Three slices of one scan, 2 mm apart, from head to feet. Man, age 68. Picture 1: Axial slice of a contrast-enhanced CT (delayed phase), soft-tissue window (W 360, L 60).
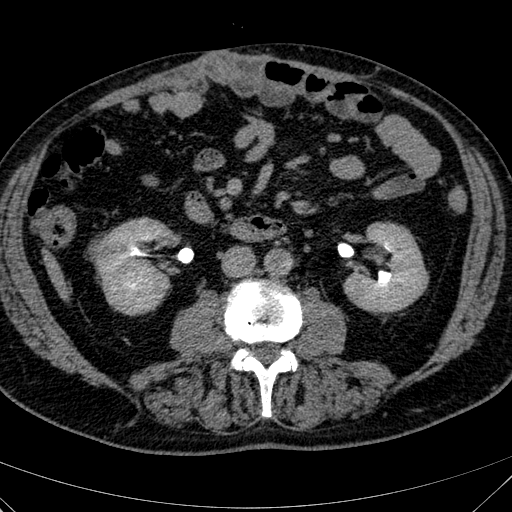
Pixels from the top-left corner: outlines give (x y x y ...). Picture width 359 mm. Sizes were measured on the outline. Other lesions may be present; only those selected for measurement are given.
[{"finding": "edge of the right renal mass", "details": "16 × 16 mm", "outline": "(91 240 101 241 108 246 109 252 104 259 99 261 90 260 88 254 88 246)"}]
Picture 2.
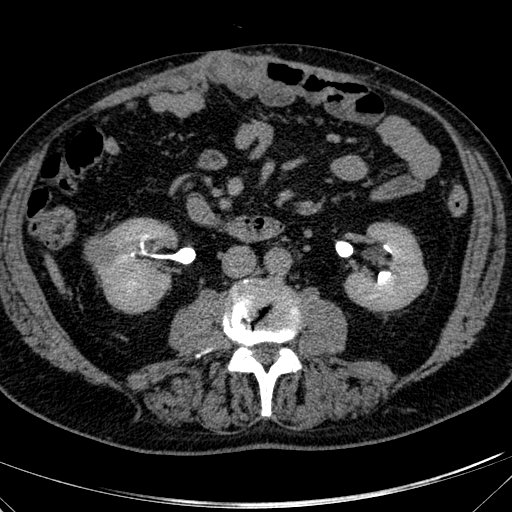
[{"finding": "right renal mass", "details": "26 × 21 mm, mean 50 HU", "outline": "(99 236 113 240 118 247 118 253 113 265 103 266 88 261 84 253 84 244 86 239)"}]
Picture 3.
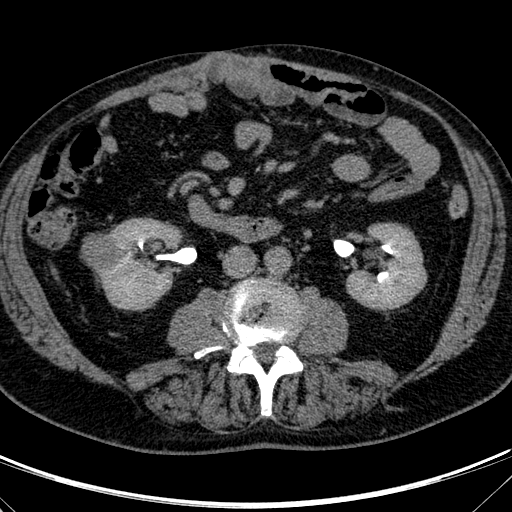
[{"finding": "right renal mass", "details": "31 × 24 mm, mean 45 HU", "outline": "(91 233 100 233 118 241 122 249 122 255 119 264 112 269 103 270 94 267 86 262 81 254 81 246 86 235)"}]
The right renal mass proved to be clear cell RCC.